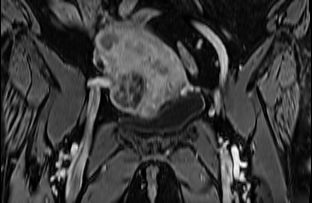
Post-contrast fat-suppressed T1-weighted MRI, coronal reformat.
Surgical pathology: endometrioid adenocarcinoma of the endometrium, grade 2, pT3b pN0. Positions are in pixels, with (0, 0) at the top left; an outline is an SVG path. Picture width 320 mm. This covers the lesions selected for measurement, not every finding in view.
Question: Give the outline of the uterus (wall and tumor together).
Answer: Outline M110 23H133L137 27H147L176 54L191 86H198L199 90L186 91L174 100L163 103L158 116L151 120L123 112L111 102L109 89L112 82L93 63L96 33Z, 122 mm in long axis.